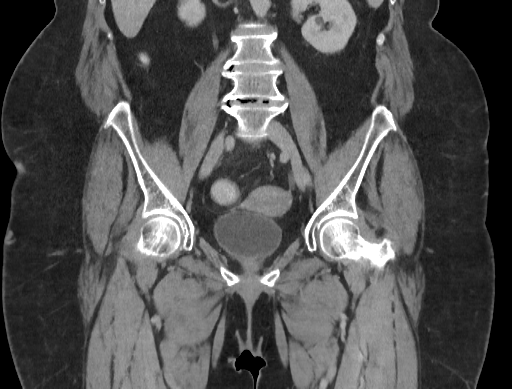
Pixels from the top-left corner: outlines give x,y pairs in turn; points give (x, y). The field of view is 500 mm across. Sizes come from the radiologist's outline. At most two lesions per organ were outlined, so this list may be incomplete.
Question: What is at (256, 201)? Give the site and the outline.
Answer: Uterus with the tumor inside it, 52 × 31 mm; outline (266,185,278,186,288,191,288,197,291,202,287,211,276,216,265,216,239,204,257,186).
Pathology of the tumor in the uterus: endometrial carcinoma, endometrioid type.
Venous-phase CT, coronal reformat, soft-tissue window.